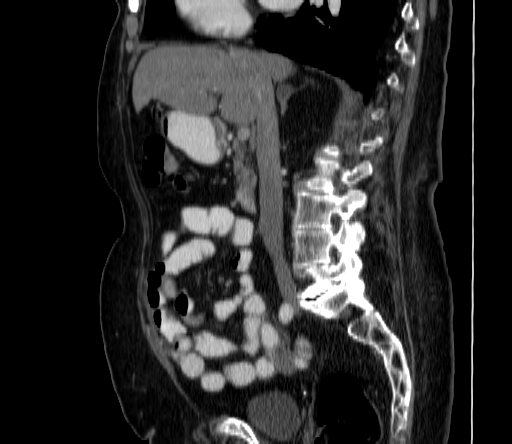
Contrast-enhanced CT, sagittal reformat, soft-tissue window (W 450, L 110).
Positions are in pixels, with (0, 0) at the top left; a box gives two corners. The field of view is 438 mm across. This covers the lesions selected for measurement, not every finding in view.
Right adrenal lesion: 18 mm in long axis; box x1=276 y1=82 x2=292 y2=101.